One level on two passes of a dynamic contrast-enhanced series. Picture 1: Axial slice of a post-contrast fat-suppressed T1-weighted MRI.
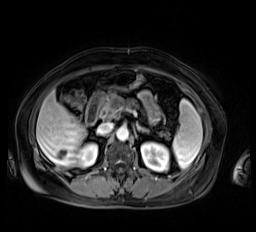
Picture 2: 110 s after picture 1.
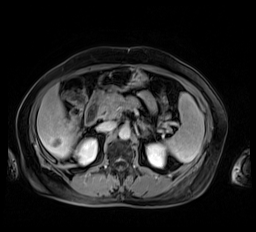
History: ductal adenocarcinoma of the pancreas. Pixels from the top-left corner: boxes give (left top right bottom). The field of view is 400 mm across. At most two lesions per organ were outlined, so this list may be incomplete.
[{"finding": "lesion in the liver", "details": "17 × 11 mm", "box": "(52 138 61 146)"}, {"finding": "mass in the pancreas", "details": "34 × 29 mm", "box": "(103 93 124 112)"}, {"finding": "lesion in the left adrenal gland", "details": "11 mm in long axis", "box": "(143 129 148 135)"}]